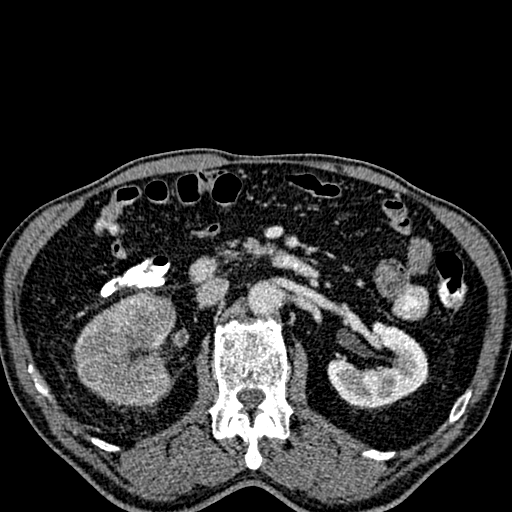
Picture 1: Axial slice of a contrast-enhanced CT (venous phase), soft-tissue window (W 360, L 60).
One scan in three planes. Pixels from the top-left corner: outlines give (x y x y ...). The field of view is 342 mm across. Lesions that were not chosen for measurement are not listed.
The picture shows the region outlined for the tumor in the right kidney, 8.0 × 7.0 cm, averaging 80 HU; outline (142 294 164 297 173 303 175 322 156 353 170 379 168 392 152 402 127 404 104 398 90 389 80 377 75 358 77 340 86 324 127 298).
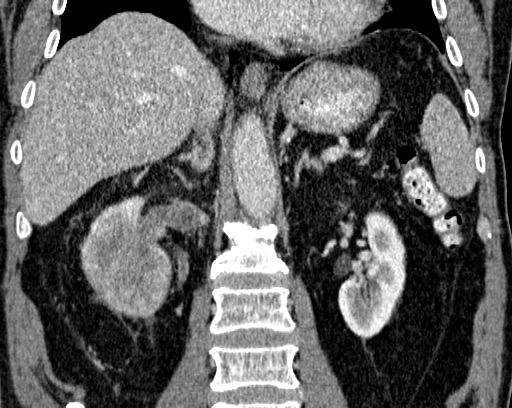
Picture 2: Venous-phase CT, coronal reformat, soft-tissue window (W 360, L 60).
The picture shows the region outlined for the tumor in the right kidney, 8.5 × 6.9 cm, about 85 HU; outline (179 205 196 216 195 227 183 231 167 228 166 234 156 241 169 255 171 275 166 296 152 317 132 317 111 310 100 299 83 272 81 241 89 230 111 212 142 216 149 208).
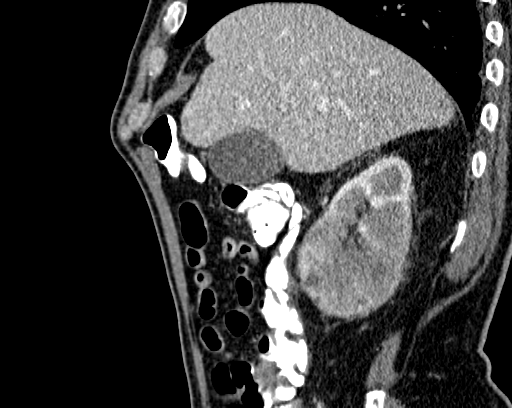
Picture 3: Sagittal reformat of a contrast-enhanced CT (venous phase), soft-tissue window (W 360, L 60).
Region outlined for the tumor in the right kidney: 9.1 cm in long axis, mean 80 HU; outline (387 201 400 201 411 223 411 232 402 266 405 272 394 290 383 303 363 314 338 317 321 312 308 297 296 272 301 241 307 230 319 217 339 212 373 216).
Over the whole scan the region outlined for the tumor in the right kidney measures 9.8 × 7.0 × 7.8 cm (long axis, short axis, height), about 210 mL.
Tissue diagnosis of the tumor in the right kidney: renal cell carcinoma of the clear cell type.